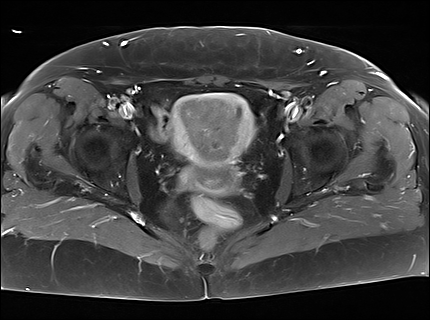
Picture 1: Axial slice of a post-contrast fat-suppressed T1-weighted MRI.
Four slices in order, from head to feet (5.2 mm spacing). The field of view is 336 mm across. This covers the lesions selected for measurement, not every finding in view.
- Uterus (wall and tumor together): 66 × 65 mm
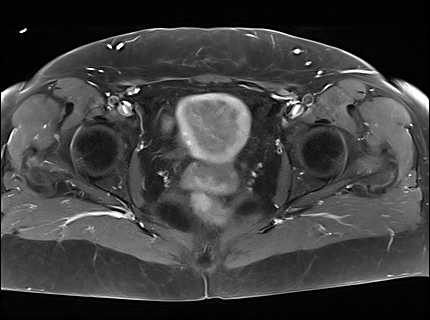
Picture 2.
- Uterus (wall and tumor together): 62 × 56 mm
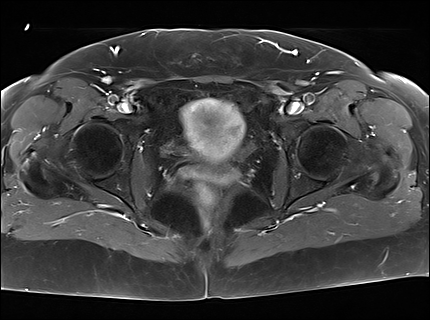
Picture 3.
- Uterus (wall and tumor together): 55 × 48 mm
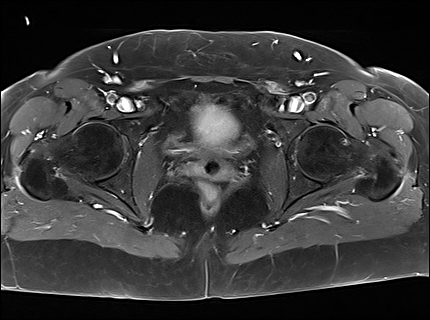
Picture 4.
- Edge of the uterus: 40 × 34 mm
Pathology of the tumor in the uterus: endometrial carcinoma, endometrioid type.